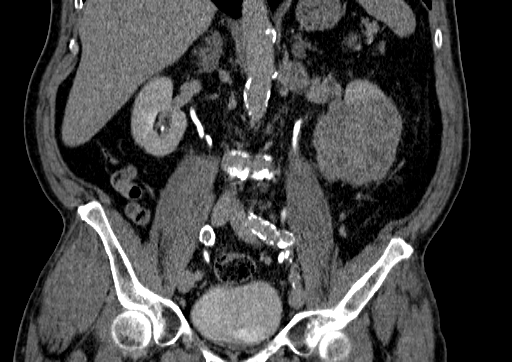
Coronal reformat of a contrast-enhanced CT, soft-tissue window.
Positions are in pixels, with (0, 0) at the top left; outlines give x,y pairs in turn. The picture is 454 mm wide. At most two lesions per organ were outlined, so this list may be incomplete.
| Finding | Details | Position |
|---|---|---|
| Retroperitoneal lymph node | 3.3 × 2.5 cm | outline (286,61,296,61,302,64,306,69,309,81,306,90,301,92,294,92,287,90,280,83,277,77,279,74,276,71,281,63) |
| Left adrenal lesion | 1.6 × 1.4 cm | outline (292,44,305,44,305,55,301,57,293,55,291,52) |
| Mass in the left kidney | 9.2 cm in long axis | outline (349,95,389,98,388,102,401,118,402,129,394,165,382,178,365,185,329,180,321,177,316,157,319,154,314,131,317,119,330,110,330,100) |
Tissue diagnosis of the mass in the left kidney: clear cell renal cell carcinoma.